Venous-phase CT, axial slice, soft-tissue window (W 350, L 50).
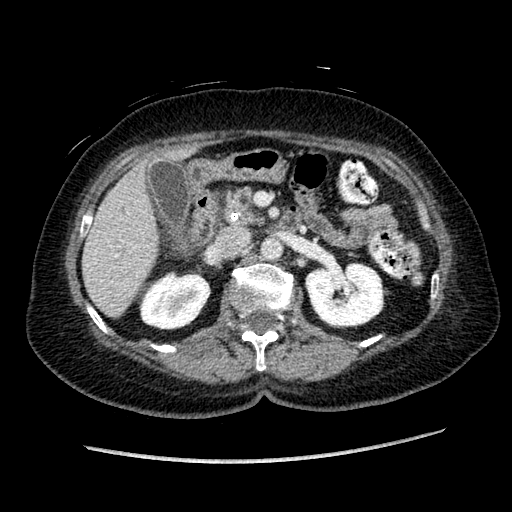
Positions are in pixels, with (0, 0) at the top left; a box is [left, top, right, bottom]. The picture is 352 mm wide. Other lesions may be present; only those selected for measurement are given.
Measured lesion: The picture shows a tumor in the head of the pancreas, 2.2 × 1.6 cm, mean 80 HU; box [230, 188, 252, 219].
Pathology of the tumor in the head of the pancreas: ductal adenocarcinoma of the pancreas.